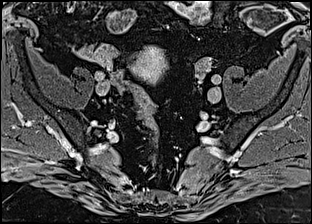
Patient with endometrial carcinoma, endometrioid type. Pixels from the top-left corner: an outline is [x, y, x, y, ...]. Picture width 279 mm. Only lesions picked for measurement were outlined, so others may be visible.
[{"finding": "edge of the uterus", "details": "38 mm in long axis", "outline": "[155, 44, 164, 49, 169, 58, 169, 68, 163, 79, 157, 85, 147, 85, 134, 77, 129, 68, 129, 59, 132, 53, 140, 50, 145, 45]"}]
Axial slice of a post-contrast fat-suppressed T1-weighted MRI.